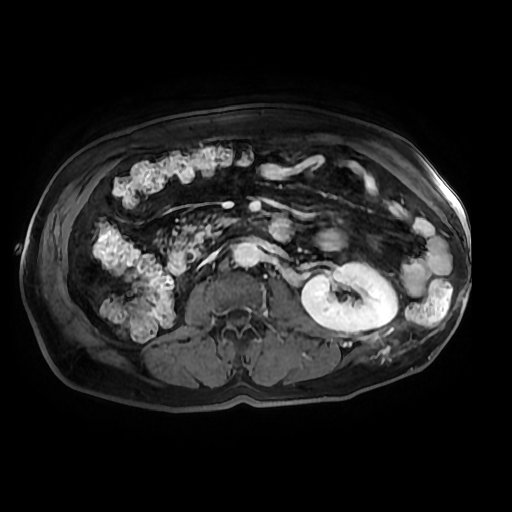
Picture 1: Axial slice of a post-contrast fat-suppressed T1-weighted MRI.
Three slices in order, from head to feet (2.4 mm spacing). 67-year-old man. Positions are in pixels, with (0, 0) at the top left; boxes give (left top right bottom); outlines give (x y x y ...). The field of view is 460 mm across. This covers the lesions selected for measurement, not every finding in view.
Selected for measurement: The outer part of the mass in the posterior abdominal wall is seen (0.6 cm in long axis); box (393 340 398 345).
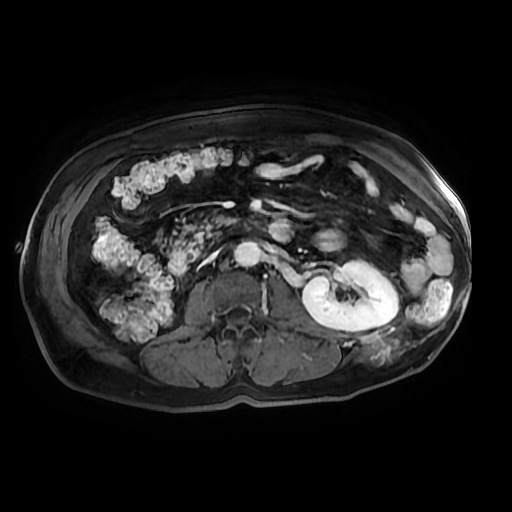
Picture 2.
The picture shows the outer part of the mass in the posterior abdominal wall (part 1 of 2), 1.7 cm in long axis; outline (376 332 376 336 374 340 367 343 361 343 361 337). The picture shows the outer part of the mass in the posterior abdominal wall (part 2 of 2), 0.9 × 0.5 cm; box (392 339 398 348).
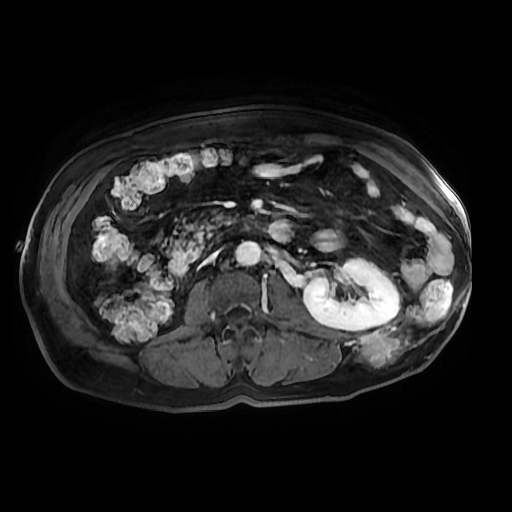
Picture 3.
A mass in the posterior abdominal wall is seen (3.6 × 3.0 cm); outline (375 331 397 339 399 342 397 348 386 355 384 364 379 366 373 366 363 356 360 342 361 337).